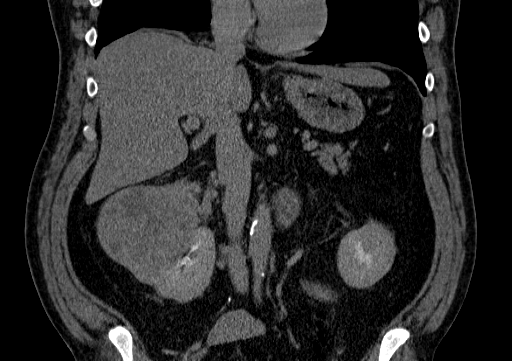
Coronal reformat of a delayed-phase CT, soft-tissue window (W 450, L 110).
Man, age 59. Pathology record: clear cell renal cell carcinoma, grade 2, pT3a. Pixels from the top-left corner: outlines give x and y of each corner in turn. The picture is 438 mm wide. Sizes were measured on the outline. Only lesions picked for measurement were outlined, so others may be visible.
[{"finding": "tumor in the right kidney", "details": "10.0 cm in long axis, mean 50 HU", "outline": "<outline>198 182 200 185 193 187 199 191 180 195 204 210 196 214 200 219 199 230 201 231 194 237 196 241 169 271 151 282 141 282 102 248 98 241 96 220 99 215 98 210 110 195 130 186</outline>"}]